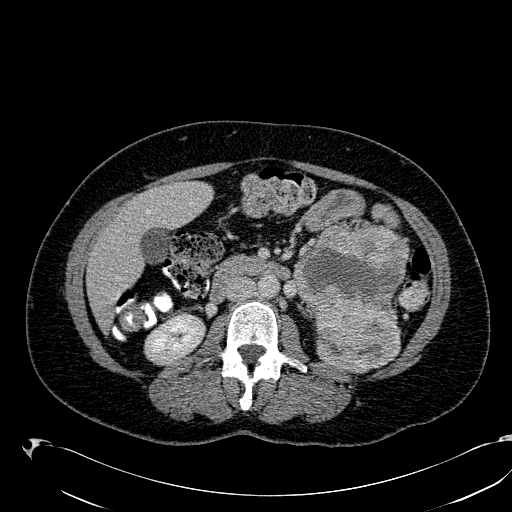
Picture 1: Axial slice of a CT, soft-tissue window.
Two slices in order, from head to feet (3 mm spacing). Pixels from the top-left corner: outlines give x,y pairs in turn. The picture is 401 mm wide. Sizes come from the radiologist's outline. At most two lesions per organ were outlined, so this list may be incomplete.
FINDINGS: The picture shows a tumor in the left kidney, 118 mm in long axis; outline (333,226,351,230,365,227,386,228,402,238,407,250,405,272,390,300,399,335,398,352,391,360,360,373,352,372,344,360,343,351,323,337,317,314,302,300,296,285,295,272,298,262,319,235).
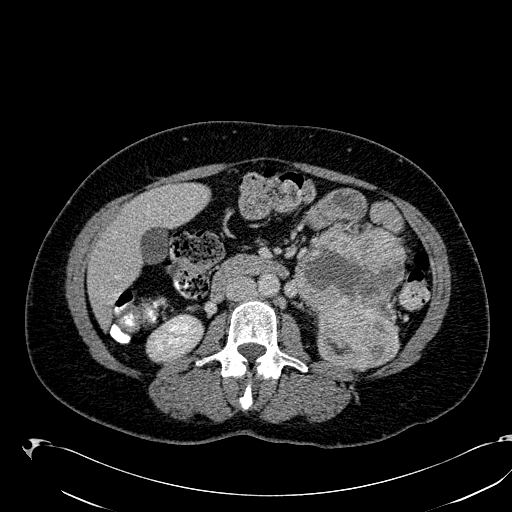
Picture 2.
FINDINGS: The picture shows a tumor in the left kidney, 114 × 90 mm; outline (328,229,339,229,350,234,376,229,385,230,393,234,404,249,404,273,389,299,395,314,399,345,393,357,386,362,364,369,352,366,349,361,351,351,349,347,337,346,322,332,318,312,302,299,298,291,296,266,319,236).
IMPRESSION: The tumor in the left kidney proved to be renal cell carcinoma of the clear cell type.